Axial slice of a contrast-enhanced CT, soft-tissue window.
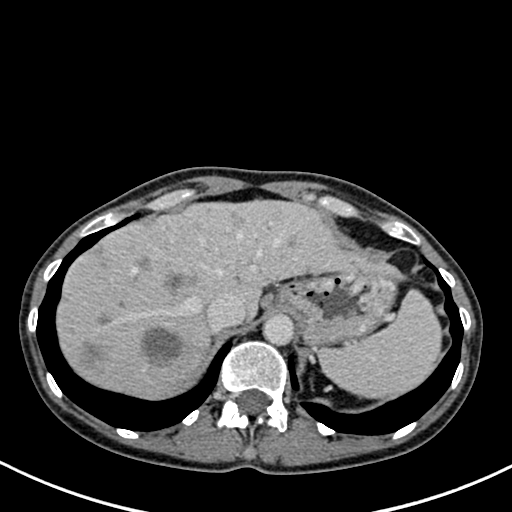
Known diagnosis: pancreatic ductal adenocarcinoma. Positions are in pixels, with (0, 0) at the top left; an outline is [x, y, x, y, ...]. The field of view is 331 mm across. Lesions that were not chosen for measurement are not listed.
[{"finding": "mass in the liver", "details": "31 × 30 mm", "outline": "[155, 324, 167, 324, 173, 326, 179, 331, 183, 338, 184, 352, 181, 361, 176, 365, 169, 368, 159, 369, 148, 365, 142, 358, 139, 352, 139, 342, 143, 332, 149, 326]"}]